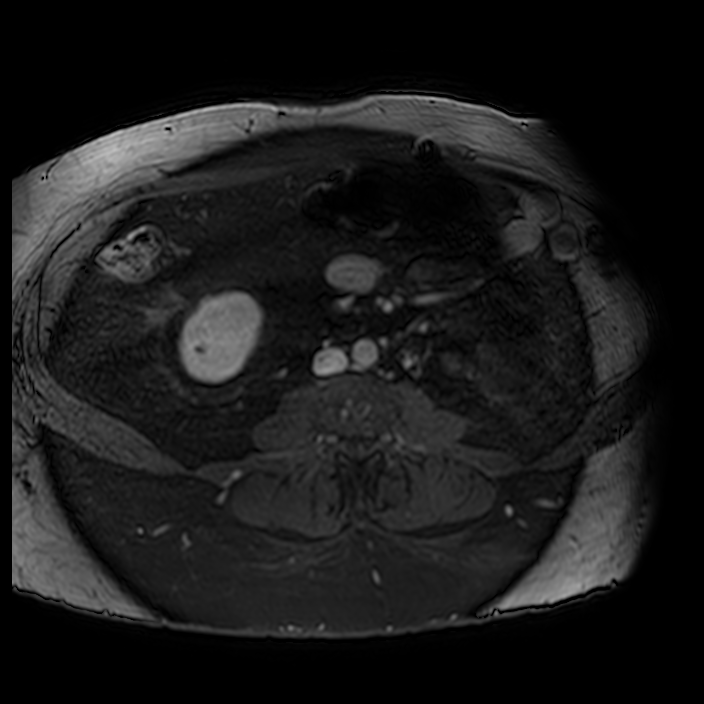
TECHNIQUE: Axial slice of a post-contrast fat-suppressed T1-weighted MRI.
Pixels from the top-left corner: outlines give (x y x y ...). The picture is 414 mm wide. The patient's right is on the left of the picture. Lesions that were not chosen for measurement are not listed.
FINDINGS: Outer part of the left renal mass: 1.5 × 1.3 cm; outline (447 351 453 351 459 354 463 361 463 367 456 372 447 372 441 366 439 361 439 357 442 352).